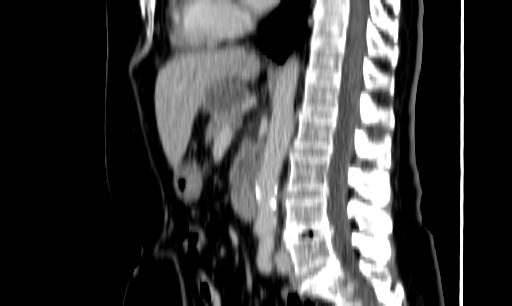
Contrast-enhanced CT, sagittal reformat, soft-tissue window.
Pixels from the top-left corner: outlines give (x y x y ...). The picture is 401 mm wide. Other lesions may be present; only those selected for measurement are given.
- Peripancreatic lymph node: 3.7 × 3.0 cm; outline (216 77 231 77 235 83 242 85 246 89 248 98 239 109 232 114 210 114 207 113 202 98 202 89 209 81)
- Edge of the para-aortic lymph node: 0.6 cm in short axis; outline (260 138 262 142 262 147 259 151 255 152 253 151 253 149 256 142)